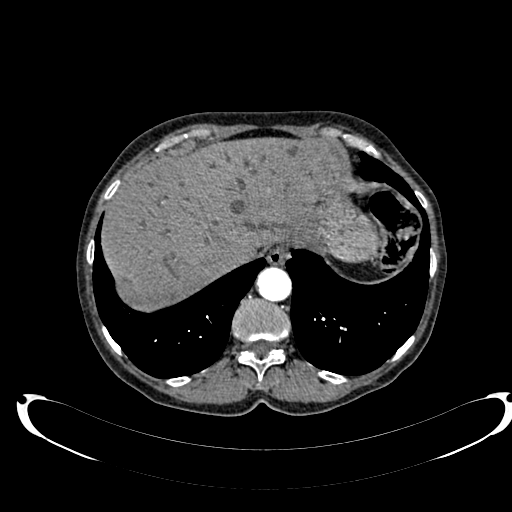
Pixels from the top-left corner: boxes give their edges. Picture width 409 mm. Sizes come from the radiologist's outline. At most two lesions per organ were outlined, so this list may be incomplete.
Selected for measurement: A hepatic lesion is seen (1.4 cm in long axis, mean 5 HU); box (left=230, top=198, right=245, bottom=214).
Contrast-enhanced CT, axial slice, soft-tissue window (W 350, L 50).